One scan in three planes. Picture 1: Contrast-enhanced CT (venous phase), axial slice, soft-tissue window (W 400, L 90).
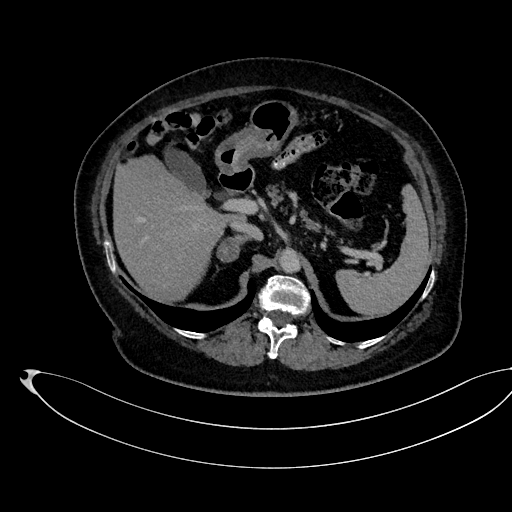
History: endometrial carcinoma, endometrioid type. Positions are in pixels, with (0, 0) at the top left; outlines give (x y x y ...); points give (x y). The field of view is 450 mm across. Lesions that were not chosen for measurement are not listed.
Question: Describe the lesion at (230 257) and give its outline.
Answer: Right adrenal lesion, 24 × 21 mm, mean 50 HU; outline (227 238 234 238 240 245 239 256 231 262 220 261 216 253 218 244).
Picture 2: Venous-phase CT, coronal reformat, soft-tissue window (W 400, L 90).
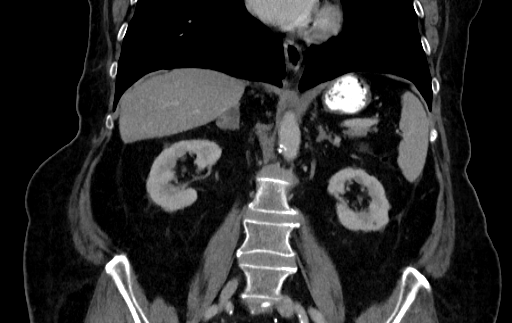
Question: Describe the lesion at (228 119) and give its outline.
Answer: Right adrenal lesion, 27 × 19 mm, about 40 HU; outline (232 107 239 107 240 119 238 128 219 129 216 124 217 117).
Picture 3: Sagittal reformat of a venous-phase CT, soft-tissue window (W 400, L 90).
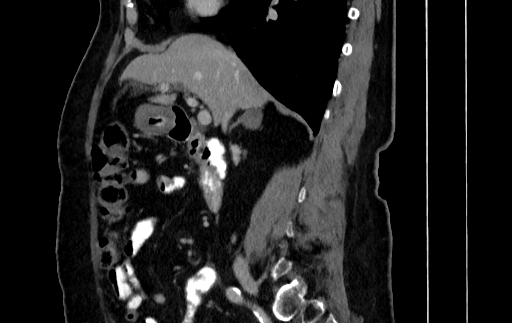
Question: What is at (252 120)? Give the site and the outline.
Answer: Right adrenal lesion, 25 × 19 mm, mean 35 HU; outline (254 107 262 107 263 114 260 127 257 129 245 129 244 126 238 121 238 119 248 109).
In three dimensions the right adrenal lesion is 24 × 21 mm across and 20 mm from top to bottom, with a volume near 4.8 mL.